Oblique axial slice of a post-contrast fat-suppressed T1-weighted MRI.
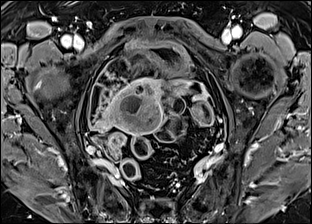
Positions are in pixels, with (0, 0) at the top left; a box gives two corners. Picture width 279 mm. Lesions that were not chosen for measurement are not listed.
[{"finding": "tumor-bearing uterus", "details": "5.9 × 4.6 cm", "box": "x1=104 y1=78 x2=162 y2=134"}]
Pathology of the tumor in the uterus: endometrial carcinoma, endometrioid type.